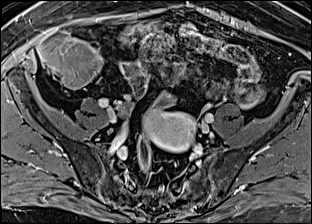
Picture 1: Axial slice of a post-contrast fat-suppressed T1-weighted MRI.
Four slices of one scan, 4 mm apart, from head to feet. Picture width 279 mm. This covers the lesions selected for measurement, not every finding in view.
- Tumor-bearing uterus: 50 × 37 mm
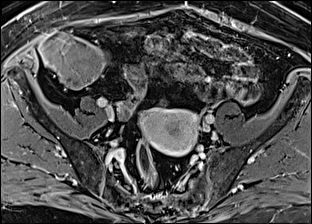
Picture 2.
- Tumor-bearing uterus: 54 × 40 mm
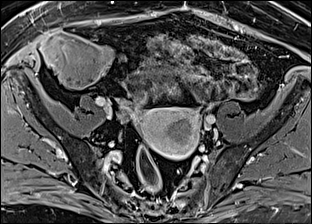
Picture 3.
- Tumor-bearing uterus: 54 × 46 mm
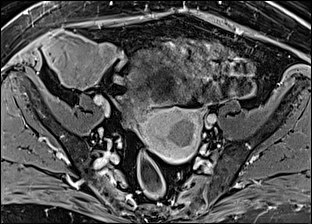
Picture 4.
- Tumor-bearing uterus: 52 × 46 mm